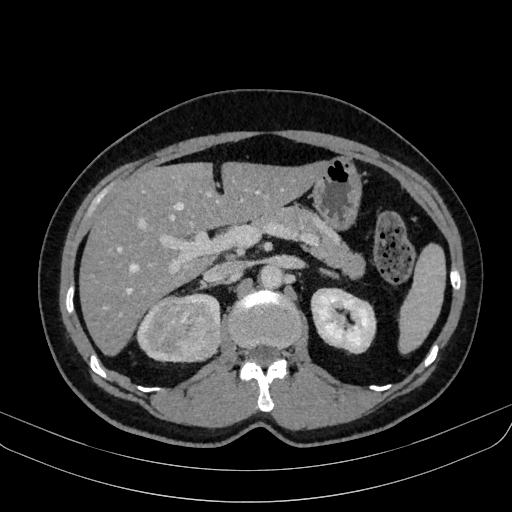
Axial slice of a contrast-enhanced CT (venous phase), soft-tissue window (W 350, L 50).
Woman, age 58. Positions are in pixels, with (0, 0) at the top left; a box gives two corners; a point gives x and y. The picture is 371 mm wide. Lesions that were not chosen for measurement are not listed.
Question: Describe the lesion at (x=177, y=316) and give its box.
Answer: Mass in the right kidney, 2.2 × 1.6 cm, mean 95 HU; box x1=163 y1=305 x2=187 y2=331.
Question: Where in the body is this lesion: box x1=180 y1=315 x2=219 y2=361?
Answer: Right renal mass, 3.6 × 2.9 cm, about 95 HU.
Tissue diagnosis of the right renal mass: renal cell carcinoma of the clear cell type.